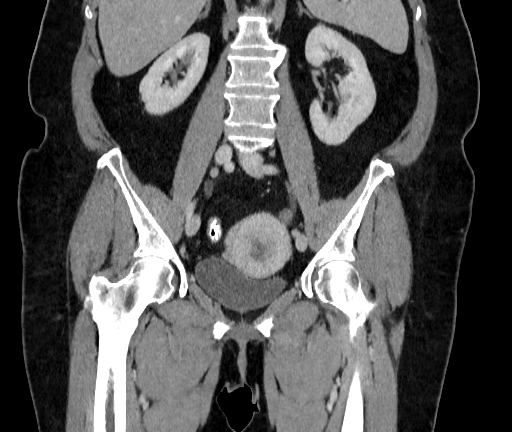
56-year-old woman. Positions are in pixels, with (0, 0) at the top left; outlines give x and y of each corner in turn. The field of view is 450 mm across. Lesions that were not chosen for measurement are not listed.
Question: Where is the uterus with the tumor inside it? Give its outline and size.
Answer: <outline>253 213 273 215 290 239 289 259 282 267 263 279 242 274 222 257 225 250 223 243 230 229</outline>, 62 × 58 mm.
The tumor in the uterus proved to be endometrial carcinoma, endometrioid type.
Coronal reformat of a venous-phase CT, soft-tissue window.